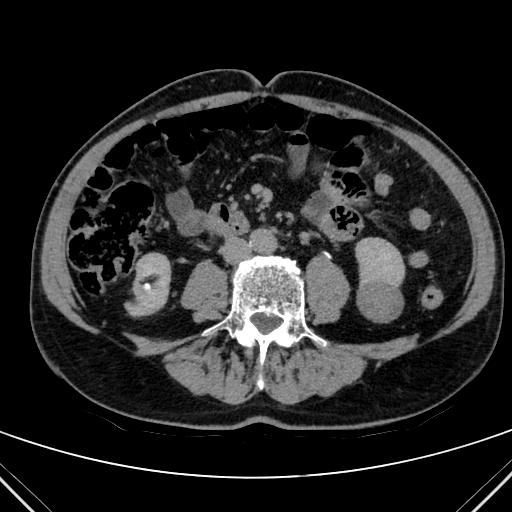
TECHNIQUE: Contrast-enhanced CT (delayed phase), axial slice, soft-tissue window (W 350, L 50).
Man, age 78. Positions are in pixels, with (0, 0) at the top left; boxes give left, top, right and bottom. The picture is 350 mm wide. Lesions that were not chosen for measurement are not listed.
FINDINGS: The picture shows a left renal mass, 34 mm in long axis, mean 50 HU; <box>356 279 403 322</box>.
IMPRESSION: Pathology of the left renal mass: clear cell renal cell carcinoma.